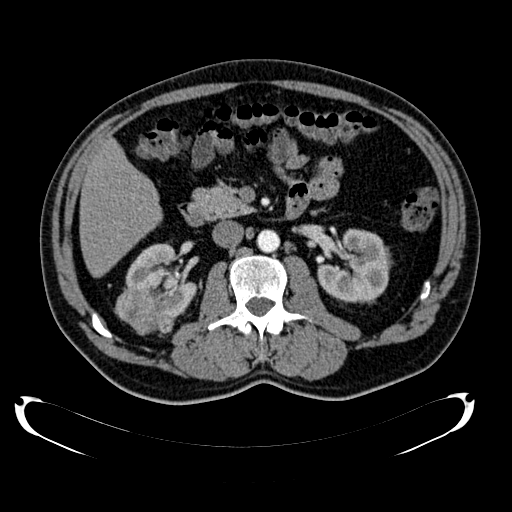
Picture 1: Arterial-phase CT, axial slice, soft-tissue window (W 350, L 50), mean of 3 thin slices.
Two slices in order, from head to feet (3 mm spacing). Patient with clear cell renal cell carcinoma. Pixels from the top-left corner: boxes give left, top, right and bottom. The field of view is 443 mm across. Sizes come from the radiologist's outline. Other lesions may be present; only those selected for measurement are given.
Measured lesion: A mass in the right kidney is seen (54 mm in long axis); <box>116 290 173 333</box>.
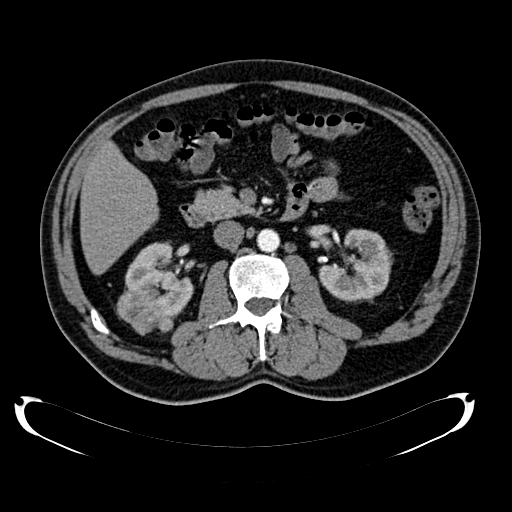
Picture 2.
A mass in the right kidney is seen (53 × 31 mm); <box>117 292 172 333</box>.